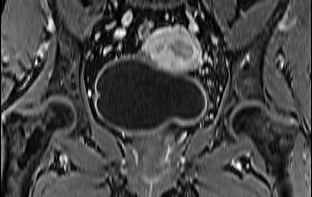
Coronal reformat of a post-contrast fat-suppressed T1-weighted MRI.
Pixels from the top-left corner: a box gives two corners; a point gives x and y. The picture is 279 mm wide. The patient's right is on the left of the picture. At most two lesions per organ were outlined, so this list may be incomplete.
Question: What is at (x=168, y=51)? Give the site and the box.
Answer: Tumor-bearing uterus, 50 mm in long axis; box x1=145 y1=22 x2=198 y2=75.